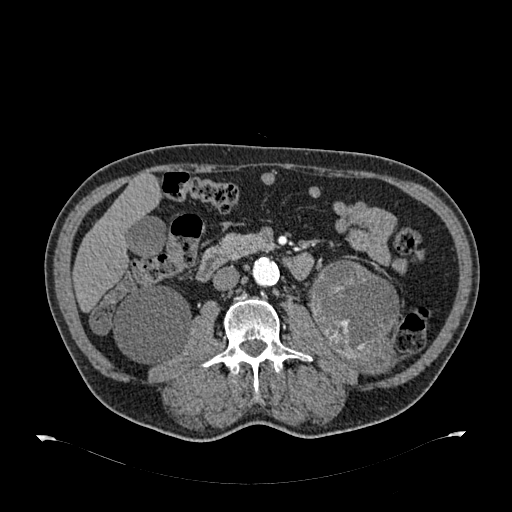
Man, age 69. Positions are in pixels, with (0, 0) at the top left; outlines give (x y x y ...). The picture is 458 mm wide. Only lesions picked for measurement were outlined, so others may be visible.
FINDINGS: The picture shows a tumor in the left kidney, 10.0 × 7.7 cm, about 30 HU; outline (346 260 364 267 387 280 397 295 398 314 388 332 388 349 383 359 373 365 361 367 348 362 330 346 313 317 311 291 314 281 322 269 335 261).
IMPRESSION: Tissue diagnosis of the tumor in the left kidney: clear cell RCC.
Arterial-phase CT, axial slice, soft-tissue window (W 400, L 40).